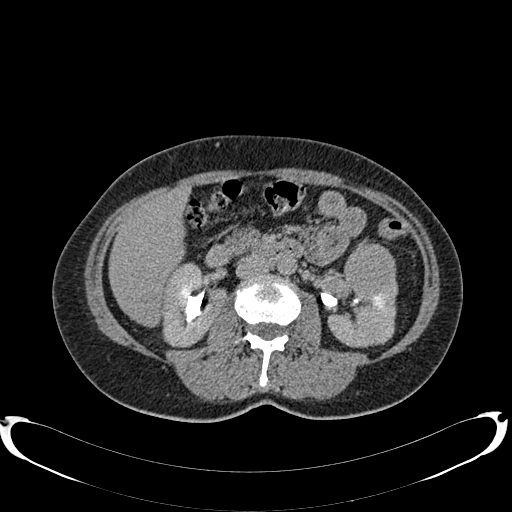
Picture 1: Delayed-phase CT, axial slice, soft-tissue window.
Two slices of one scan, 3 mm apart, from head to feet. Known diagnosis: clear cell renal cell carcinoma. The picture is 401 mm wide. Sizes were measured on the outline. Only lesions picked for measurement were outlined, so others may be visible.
The picture shows a mass in the left kidney, 45 mm in long axis.
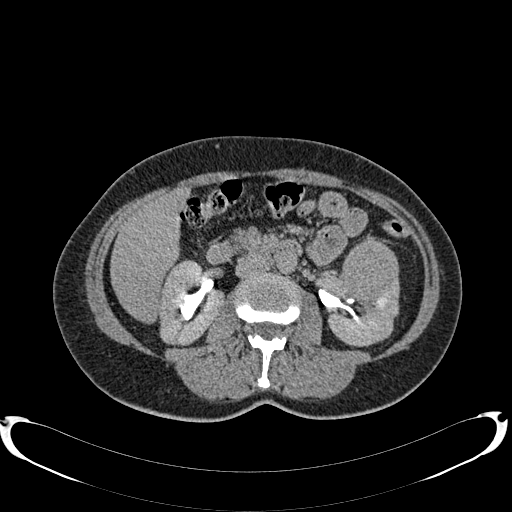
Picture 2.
Mass in the left kidney: 50 × 44 mm.